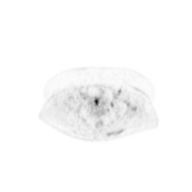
Picture 1: PET, axial slice, inverted gray scale from SUV 0 to 10.
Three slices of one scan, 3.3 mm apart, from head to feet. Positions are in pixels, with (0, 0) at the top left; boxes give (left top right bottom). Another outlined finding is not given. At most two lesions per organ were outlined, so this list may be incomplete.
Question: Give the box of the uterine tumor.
Answer: Box (94 99 98 104), mean SUV about 6.
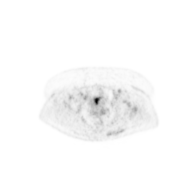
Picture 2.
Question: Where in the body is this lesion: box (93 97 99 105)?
Answer: Uterine tumor, mean SUV about 7.
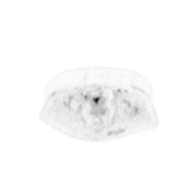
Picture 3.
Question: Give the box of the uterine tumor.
Answer: Box (92 97 99 104), mean SUV about 6.
Tissue diagnosis of the uterine tumor: endometrioid adenocarcinoma of the endometrium.